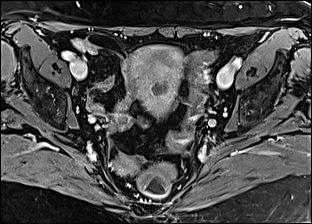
Post-contrast fat-suppressed T1-weighted MRI, axial slice.
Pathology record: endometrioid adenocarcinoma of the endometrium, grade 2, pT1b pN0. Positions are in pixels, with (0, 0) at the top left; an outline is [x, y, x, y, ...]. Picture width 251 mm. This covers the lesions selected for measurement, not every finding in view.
The uterus (wall and tumor together) is seen (5.7 × 4.1 cm); outline [144, 46, 171, 47, 178, 50, 181, 55, 182, 68, 178, 88, 171, 104, 161, 114, 152, 113, 146, 109, 133, 77, 133, 55].